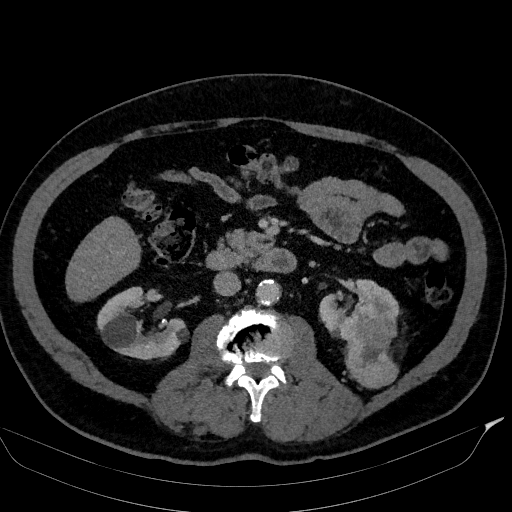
Picture 1: Venous-phase CT, axial slice, soft-tissue window (W 400, L 90).
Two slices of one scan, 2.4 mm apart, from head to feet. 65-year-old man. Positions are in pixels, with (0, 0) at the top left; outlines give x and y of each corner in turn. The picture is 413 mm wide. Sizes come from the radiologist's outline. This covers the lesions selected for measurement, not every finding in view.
Selected for measurement:
- Mass in the left kidney: 6.6 × 4.1 cm, mean 70 HU; <outline>367 307 387 309 393 314 396 323 394 335 387 349 388 354 396 365 396 376 387 384 372 388 359 384 350 372 347 363 347 350 353 319 359 310</outline>
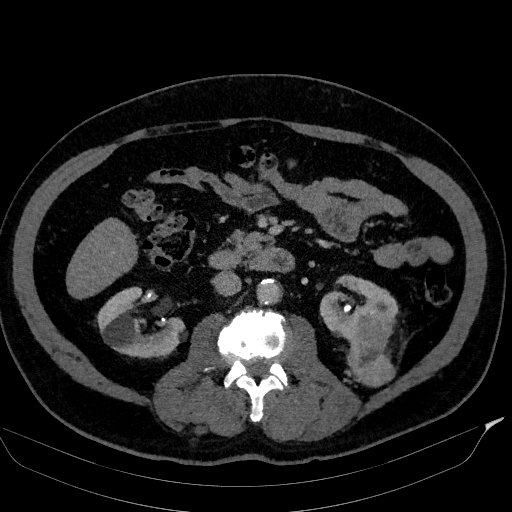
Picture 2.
- Mass in the left kidney: 6.3 × 3.6 cm, about 65 HU; <outline>363 310 385 312 393 321 384 353 394 368 395 375 390 381 375 387 359 382 348 361 351 324 355 314</outline>
Tissue diagnosis of the mass in the left kidney: renal cell carcinoma of the clear cell type.